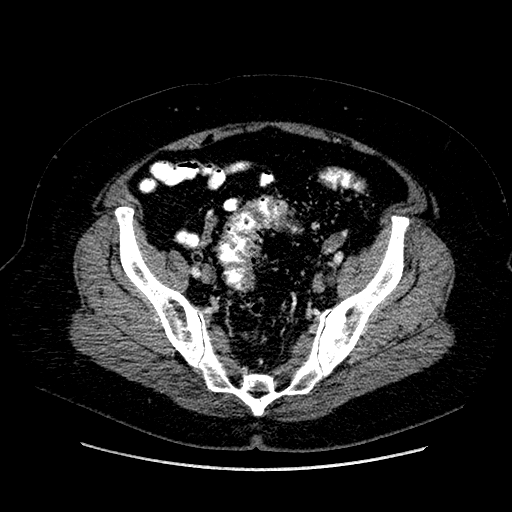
Contrast-enhanced CT, axial slice, soft-tissue window (W 300, L 70).
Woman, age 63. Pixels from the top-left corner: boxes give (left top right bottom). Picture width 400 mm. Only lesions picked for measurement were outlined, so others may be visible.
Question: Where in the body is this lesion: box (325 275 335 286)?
Answer: Left pelvic lymph node, 8 mm in short axis.